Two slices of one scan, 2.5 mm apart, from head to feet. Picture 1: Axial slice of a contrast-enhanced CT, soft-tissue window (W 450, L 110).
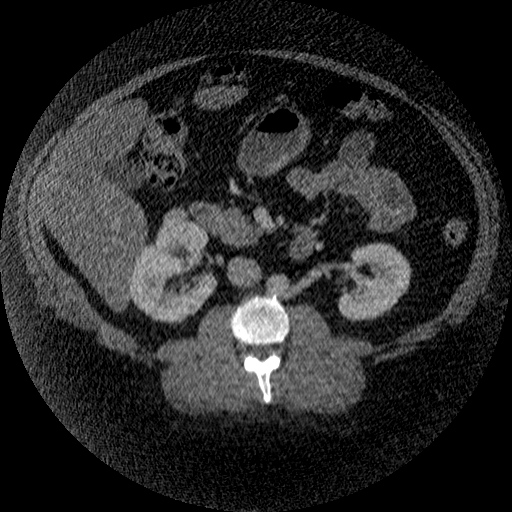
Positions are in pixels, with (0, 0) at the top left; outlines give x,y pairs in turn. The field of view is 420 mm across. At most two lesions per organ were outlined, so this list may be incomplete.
Lesion in the right kidney: 22 mm in long axis, averaging 115 HU; outline (173,208,183,209,188,217,186,228,177,232,167,230,163,222,166,212).
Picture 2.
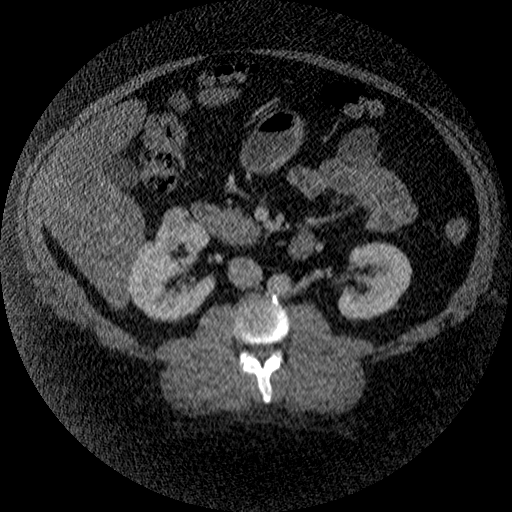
A lesion in the right kidney is seen (23 × 22 mm, averaging 100 HU); outline (173,207,183,208,187,211,189,216,188,226,184,231,179,232,169,231,163,223,163,216,165,211).